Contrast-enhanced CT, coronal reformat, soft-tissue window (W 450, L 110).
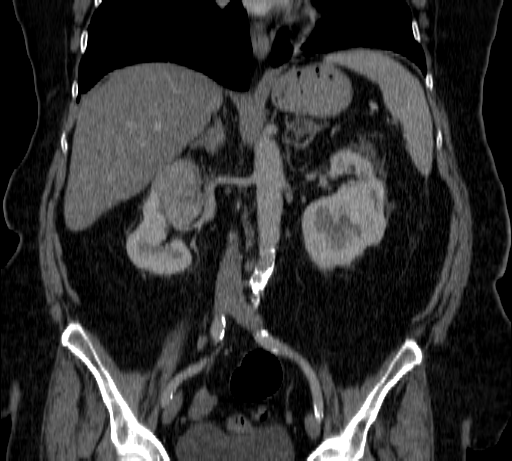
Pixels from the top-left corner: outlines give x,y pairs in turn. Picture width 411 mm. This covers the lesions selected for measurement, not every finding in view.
[{"finding": "tumor in the right kidney", "details": "58 × 39 mm, about 80 HU", "outline": "(177,159,187,159,198,168,204,193,201,213,191,221,187,229,176,229,169,222,166,209,152,185,155,172)"}, {"finding": "left adrenal mass", "details": "29 mm in long axis, mean 5 HU", "outline": "(297,116,298,118,311,118,317,126,315,136,304,148,300,149,295,148,284,137,286,125)"}]
Pathology of the tumor in the right kidney: renal cell carcinoma of the clear cell type.